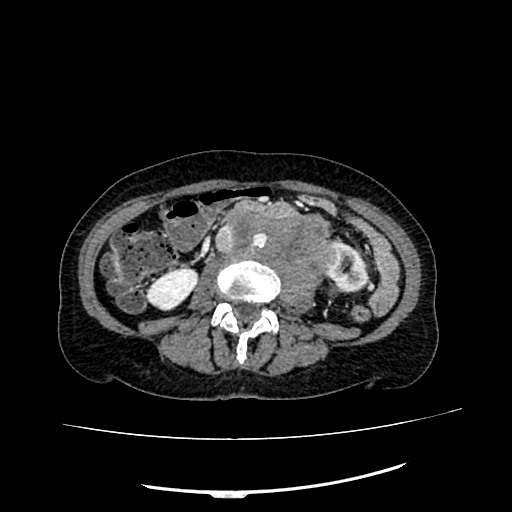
TECHNIQUE: Contrast-enhanced CT, axial slice, soft-tissue window (W 360, L 60).
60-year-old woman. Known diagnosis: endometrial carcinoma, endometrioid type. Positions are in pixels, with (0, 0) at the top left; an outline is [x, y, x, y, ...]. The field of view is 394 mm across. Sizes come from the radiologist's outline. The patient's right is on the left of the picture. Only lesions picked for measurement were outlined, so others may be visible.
FINDINGS: A retroperitoneal mass is seen (9.6 × 6.0 cm, about 70 HU); outline [237, 207, 268, 217, 318, 216, 325, 221, 333, 259, 326, 268, 325, 276, 317, 284, 308, 307, 293, 310, 282, 305, 279, 297, 280, 277, 271, 266, 253, 260, 234, 262, 229, 260, 233, 239, 227, 216, 231, 209].